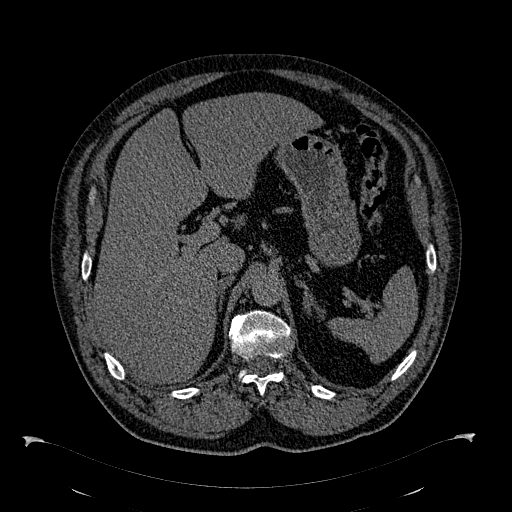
Axial slice of a delayed-phase CT, soft-tissue window (W 450, L 110).
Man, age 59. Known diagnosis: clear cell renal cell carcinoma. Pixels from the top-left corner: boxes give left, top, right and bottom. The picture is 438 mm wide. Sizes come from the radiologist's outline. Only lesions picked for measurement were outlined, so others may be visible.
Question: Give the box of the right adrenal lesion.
Answer: <box>218 275 234 289</box>, 16 × 11 mm.